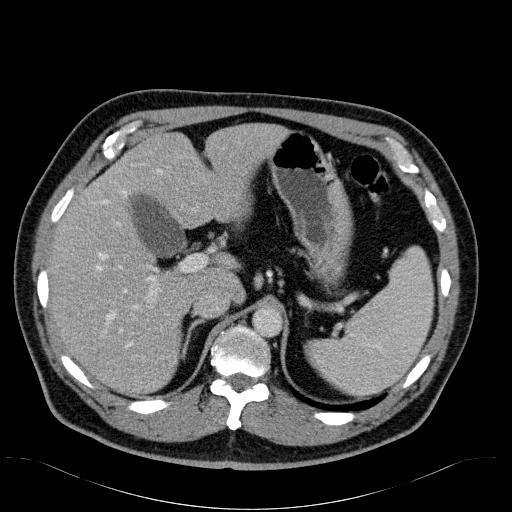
Picture 1: Axial slice of a contrast-enhanced CT, soft-tissue window (W 350, L 50).
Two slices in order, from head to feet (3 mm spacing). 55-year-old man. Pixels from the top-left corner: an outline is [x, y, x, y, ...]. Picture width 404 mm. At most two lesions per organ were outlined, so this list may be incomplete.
Selected for measurement:
- Lymph node: 28 × 15 mm; outline [217, 250, 226, 250, 241, 258, 243, 268, 231, 269, 217, 267, 210, 259, 210, 255]
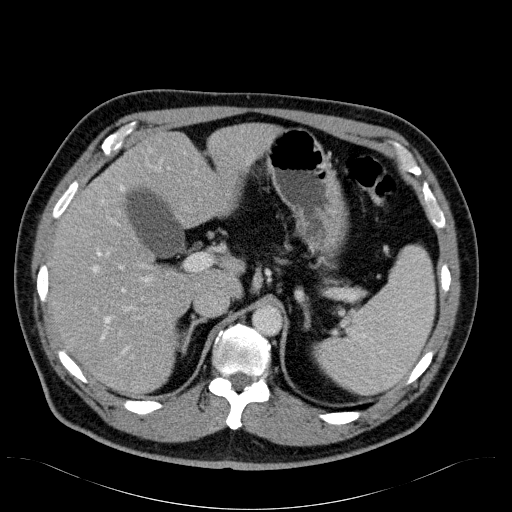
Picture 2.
- Lymph node: 25 × 14 mm; outline [222, 255, 230, 255, 238, 257, 246, 261, 247, 268, 245, 273, 241, 274, 229, 273, 223, 270, 217, 263, 217, 258]